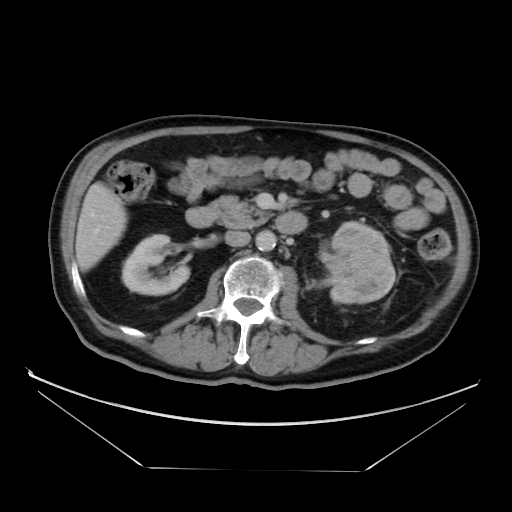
Picture 1: Contrast-enhanced CT, axial slice, soft-tissue window.
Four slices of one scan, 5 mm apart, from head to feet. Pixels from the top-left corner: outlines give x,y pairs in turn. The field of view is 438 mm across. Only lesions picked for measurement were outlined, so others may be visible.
FINDINGS: Tumor in the left kidney: 71 × 58 mm; outline (346,222,358,222,375,230,382,235,386,243,394,279,388,292,376,299,362,302,345,302,335,300,330,294,332,286,331,274,321,262,320,255,324,252,332,255,335,254,336,250,332,245,333,236,336,230).
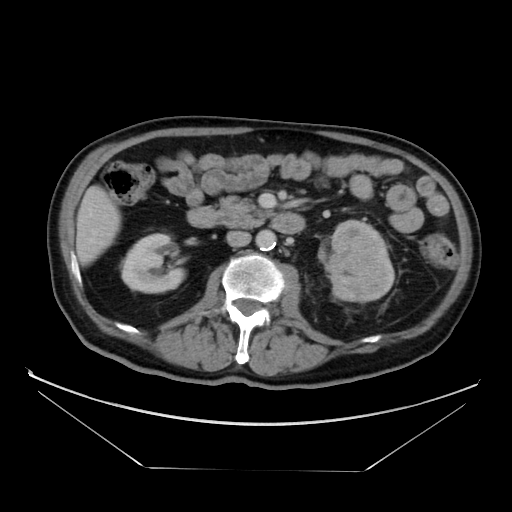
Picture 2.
FINDINGS: The picture shows a tumor in the left kidney, 71 × 56 mm; outline (346,221,361,221,369,225,384,242,393,278,388,290,376,298,347,301,335,297,332,292,331,275,325,265,334,253,332,241,335,230).
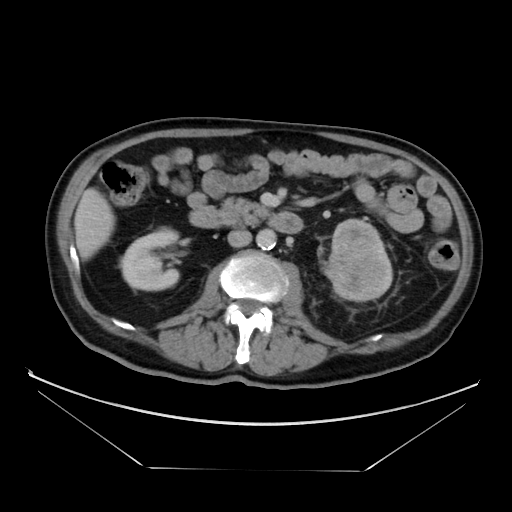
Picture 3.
FINDINGS: A tumor in the left kidney is seen (72 mm in long axis); outline (347,220,359,220,374,227,390,262,392,276,387,289,369,300,353,300,340,296,334,292,332,282,323,271,323,266,332,251,335,229,339,223).
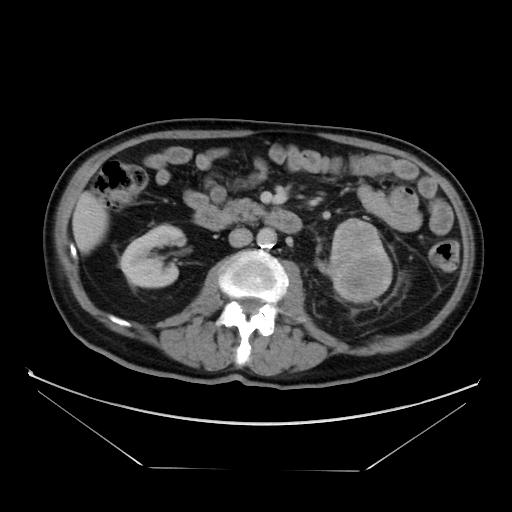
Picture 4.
FINDINGS: The picture shows a tumor in the left kidney, 72 mm in long axis; outline (352,218,374,227,391,267,390,281,384,291,362,301,341,296,324,270,330,260,337,228,345,220).
IMPRESSION: Pathology of the tumor in the left kidney: clear cell RCC.